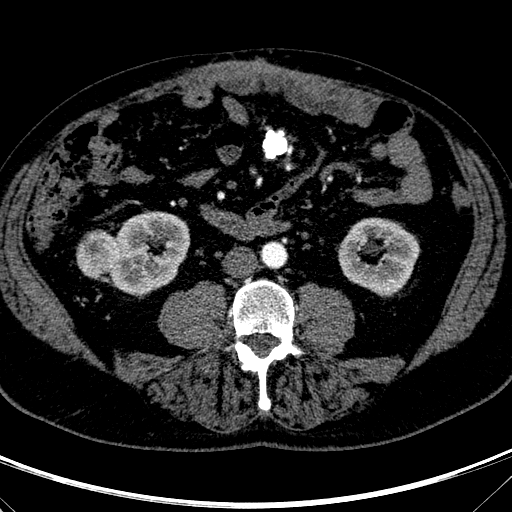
Arterial-phase CT, axial slice, soft-tissue window (W 300, L 70).
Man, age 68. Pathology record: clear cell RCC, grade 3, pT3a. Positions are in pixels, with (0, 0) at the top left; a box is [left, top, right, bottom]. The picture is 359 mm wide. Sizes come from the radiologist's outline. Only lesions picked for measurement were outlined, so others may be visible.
The picture shows a tumor in the right kidney, 3.4 × 3.1 cm, mean 100 HU; box [76, 230, 120, 277].